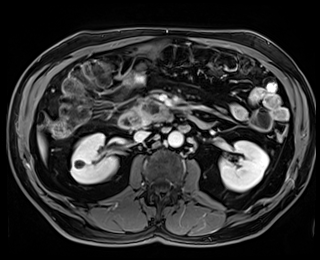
Picture 1: Axial slice of a post-contrast fat-suppressed T1-weighted MRI. 380 mm wide.
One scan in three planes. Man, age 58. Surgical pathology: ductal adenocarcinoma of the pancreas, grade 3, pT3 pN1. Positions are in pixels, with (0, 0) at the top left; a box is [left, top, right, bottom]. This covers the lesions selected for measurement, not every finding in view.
FINDINGS: The picture shows a tumor in the head of the pancreas, 2.6 cm in long axis; box [141, 99, 161, 116].
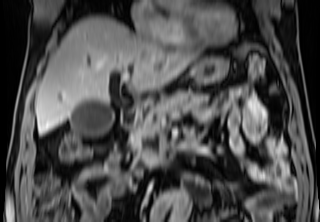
Picture 2: Coronal reformat of a post-contrast fat-suppressed T1-weighted MRI. 380 mm wide.
FINDINGS: The picture shows a tumor in the head of the pancreas, 3.1 × 2.9 cm; box [141, 131, 162, 155].
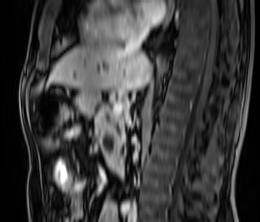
Picture 3: Sagittal reformat of a post-contrast fat-suppressed T1-weighted MRI. 309 mm wide.
FINDINGS: The picture shows a tumor in the head of the pancreas, 3.0 × 1.8 cm; box [100, 131, 115, 155].
Whole tumor in the head of the pancreas: 2.6 × 1.9 cm across and 3.0 cm from top to bottom; volume about 7.4 mL.